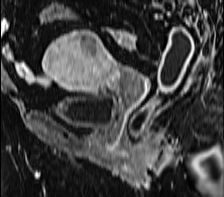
Sagittal reformat of a post-contrast fat-suppressed T1-weighted MRI.
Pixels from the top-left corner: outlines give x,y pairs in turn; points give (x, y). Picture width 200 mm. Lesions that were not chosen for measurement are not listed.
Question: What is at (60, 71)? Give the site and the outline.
Answer: Uterus (wall and tumor together), 6.8 × 5.8 cm; outline (74,29,94,31,113,60,112,79,108,85,109,90,82,93,67,91,58,86,46,73,42,64,42,58,50,43).
The tumor in the uterus proved to be endometrioid endometrial carcinoma.